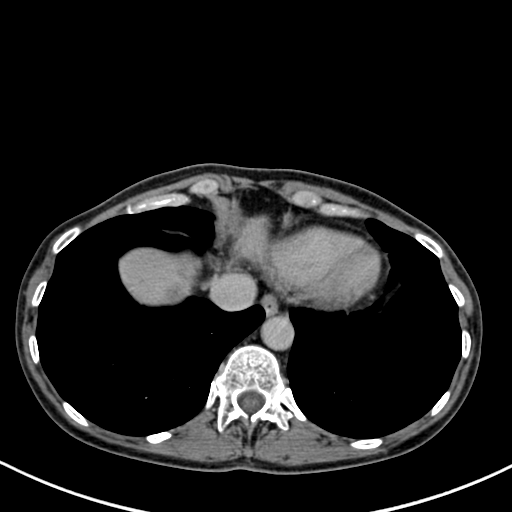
Picture 1: Contrast-enhanced CT, axial slice, soft-tissue window.
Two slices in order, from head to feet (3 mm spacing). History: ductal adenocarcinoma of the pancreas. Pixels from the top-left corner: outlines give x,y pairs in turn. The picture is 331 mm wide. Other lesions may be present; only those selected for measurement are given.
Measured lesion: The picture shows the outer part of the hepatic mass, 1.7 cm in long axis; outline (175,280,183,282,187,290,183,298,175,302,165,302,162,292,163,285,167,282).
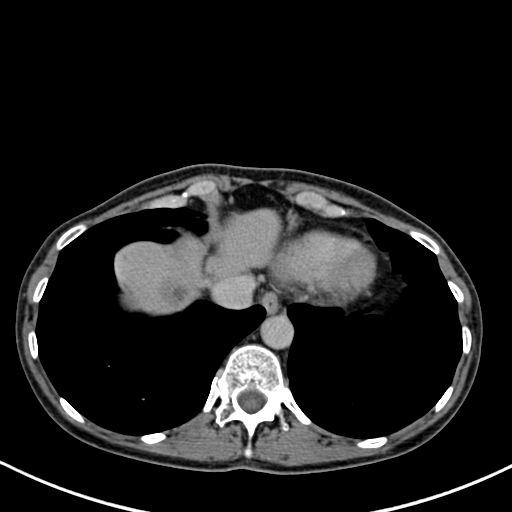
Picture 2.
Hepatic mass: 2.6 cm in long axis; outline (174,274,182,274,190,278,193,286,193,294,190,301,177,308,165,308,158,302,157,286,161,279).